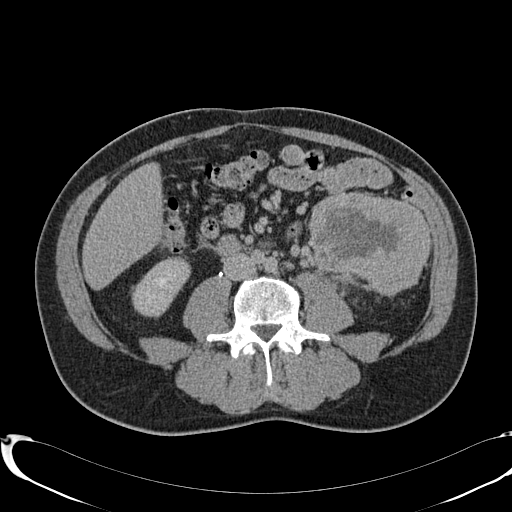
Picture 1: Axial slice of a delayed-phase CT, soft-tissue window (W 400, L 40), mean of 3 thin slices.
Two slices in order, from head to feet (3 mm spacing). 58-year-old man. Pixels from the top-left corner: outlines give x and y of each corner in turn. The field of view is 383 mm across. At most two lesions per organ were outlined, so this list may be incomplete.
FINDINGS: Outlined region in the left kidney: 9.3 cm in long axis, about 55 HU; <outline>350 194 388 198 414 207 425 223 428 239 427 257 417 278 406 288 384 295 351 272 322 267 314 256 311 228 315 207 327 198</outline>.
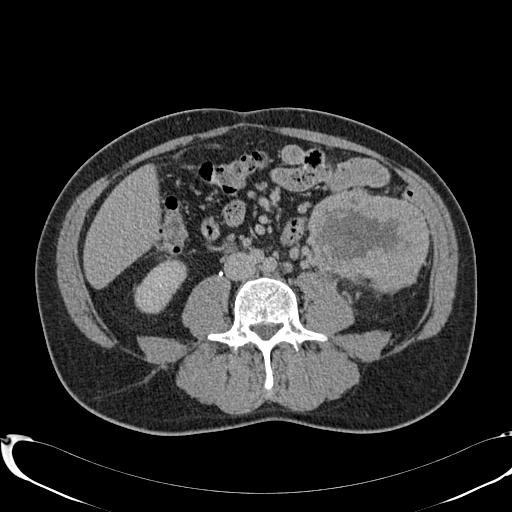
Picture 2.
FINDINGS: Outlined region in the left kidney: 9.3 cm in long axis, about 55 HU; <outline>350 189 397 200 415 208 424 219 428 245 414 281 403 288 389 292 367 277 321 268 314 257 310 228 314 207 338 191</outline>.
IMPRESSION: Tissue diagnosis of the tumor in the left kidney: renal cell carcinoma of the clear cell type.